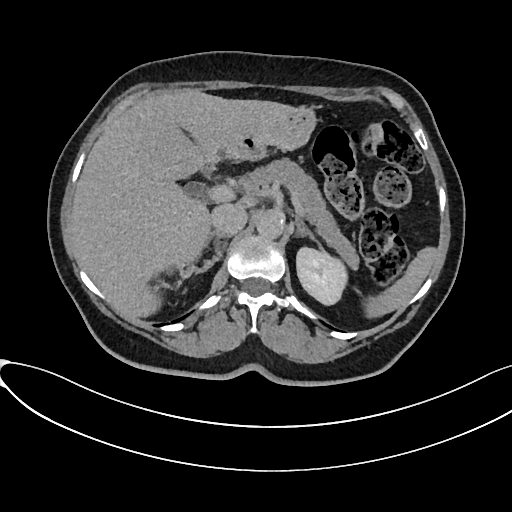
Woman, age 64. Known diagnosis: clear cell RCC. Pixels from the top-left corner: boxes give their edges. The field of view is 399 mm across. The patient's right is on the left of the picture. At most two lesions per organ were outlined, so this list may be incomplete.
- Lesion in the left adrenal gland: 1.1 cm in long axis; box (left=296, top=224, right=306, bottom=236)
Axial slice of a delayed-phase CT, soft-tissue window.